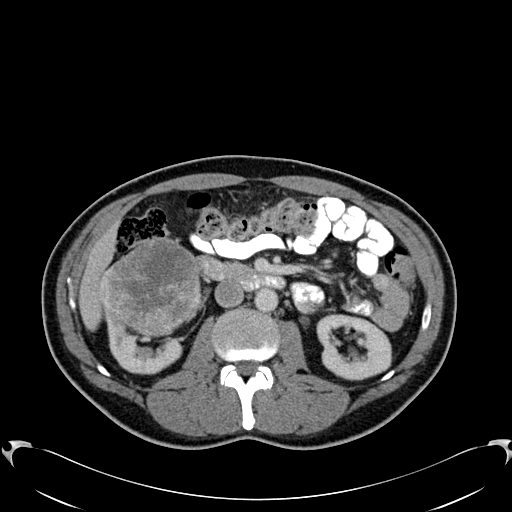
CT, axial slice, soft-tissue window (W 350, L 50).
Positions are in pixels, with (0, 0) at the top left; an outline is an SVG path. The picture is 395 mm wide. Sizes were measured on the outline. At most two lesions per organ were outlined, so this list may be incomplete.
Mass in the right kidney: 80 × 69 mm, averaging 55 HU; outline M171 239L188 251L196 270L199 298L193 313L175 329L163 334H144L113 321L105 314L98 298V284L103 273L148 240Z.
Pathology of the mass in the right kidney: renal cell carcinoma of the clear cell type.